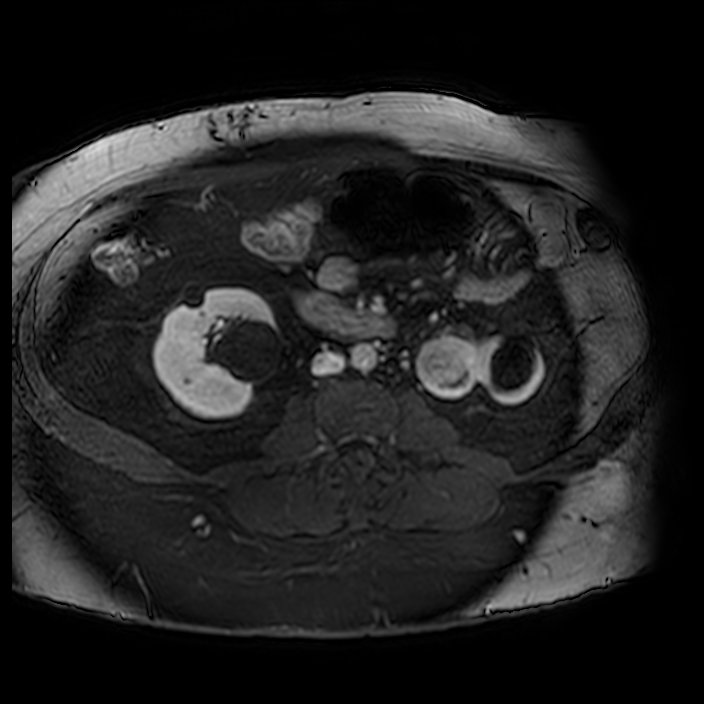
Axial slice of a post-contrast fat-suppressed T1-weighted MRI.
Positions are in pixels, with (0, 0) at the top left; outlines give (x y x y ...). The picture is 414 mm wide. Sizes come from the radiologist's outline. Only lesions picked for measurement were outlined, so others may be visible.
Selected for measurement: A left renal mass is seen (46 × 36 mm); outline (454 324 466 324 477 332 480 342 479 364 474 383 468 392 460 396 440 397 429 392 419 378 417 372 418 357 427 341 443 328).
Tissue diagnosis of the left renal mass: clear cell renal cell carcinoma.